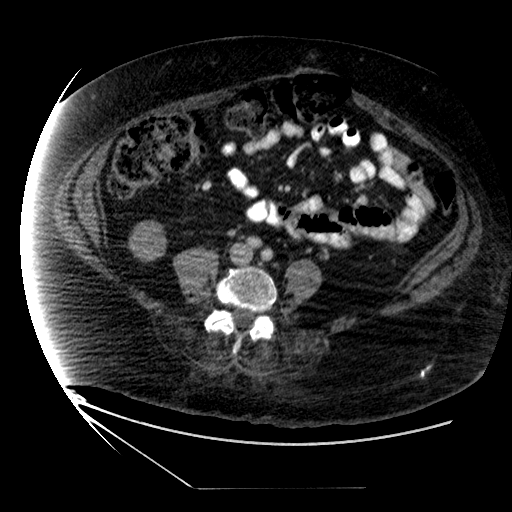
Picture 1: Axial slice of a contrast-enhanced CT, soft-tissue window (W 400, L 90).
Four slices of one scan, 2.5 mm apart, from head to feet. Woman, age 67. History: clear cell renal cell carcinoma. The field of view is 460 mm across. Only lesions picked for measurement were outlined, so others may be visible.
FINDINGS: The picture shows a right renal mass, 39 × 36 mm.
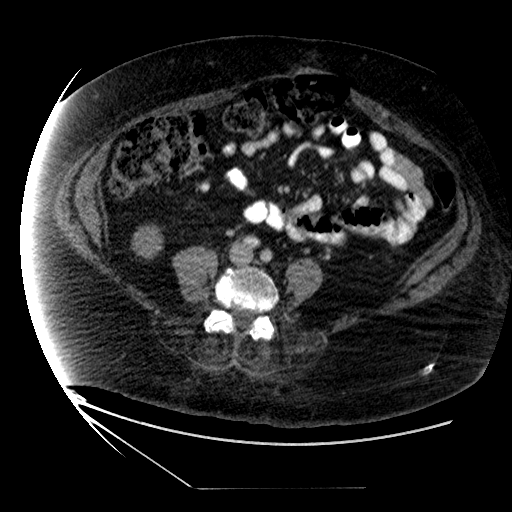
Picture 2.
FINDINGS: The picture shows a right renal mass, 33 mm in long axis.
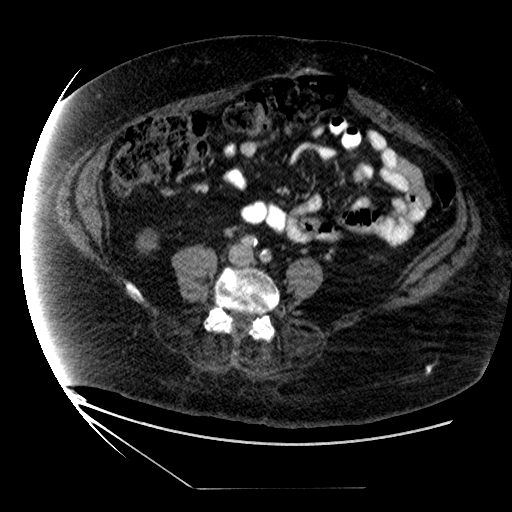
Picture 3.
FINDINGS: Edge of the right renal mass: 23 × 20 mm.
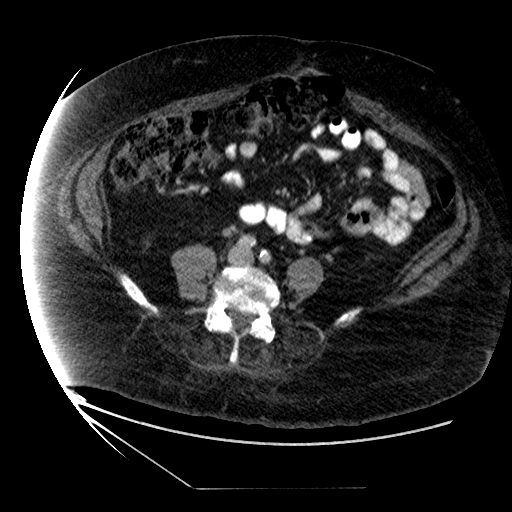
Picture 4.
FINDINGS: The edge of the right renal mass is seen (12 mm in long axis).